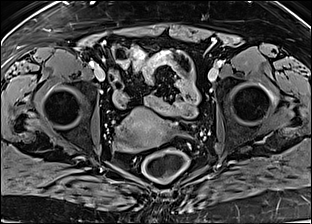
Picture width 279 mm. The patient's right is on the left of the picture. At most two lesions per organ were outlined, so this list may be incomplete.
The uterus is seen (36 mm in long axis).
Post-contrast fat-suppressed T1-weighted MRI, axial slice.